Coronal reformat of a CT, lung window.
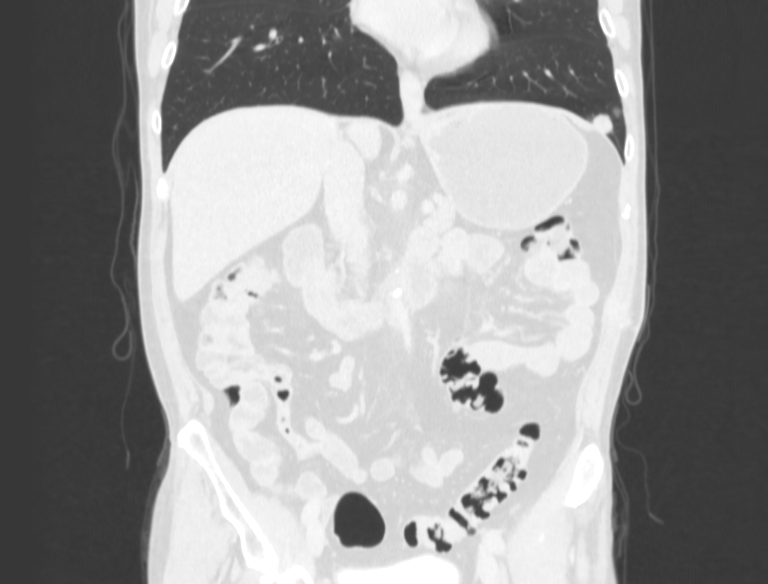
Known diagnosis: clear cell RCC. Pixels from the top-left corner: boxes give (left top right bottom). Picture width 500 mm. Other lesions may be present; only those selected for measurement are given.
- Lesion in the left lung: 1.6 × 1.2 cm; box (592 114 612 133)